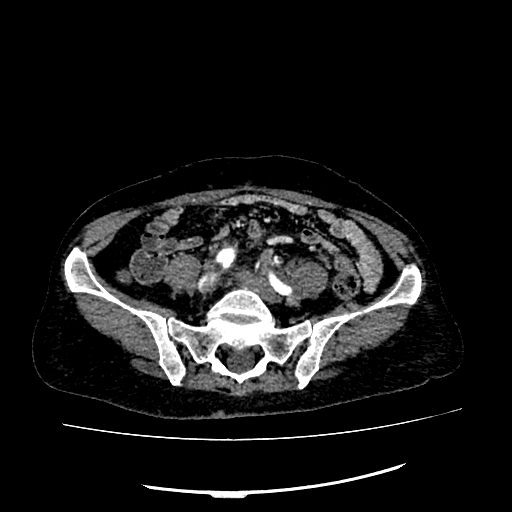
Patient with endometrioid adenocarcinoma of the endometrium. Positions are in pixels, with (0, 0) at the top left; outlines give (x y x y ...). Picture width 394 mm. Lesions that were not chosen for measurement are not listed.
FINDINGS: The edge of the mass in the pelvis is seen (19 × 14 mm); outline (266 251 273 256 280 256 283 260 281 265 269 269 263 267 260 265 260 256 262 253).
Axial slice of a contrast-enhanced CT, soft-tissue window (W 300, L 70).